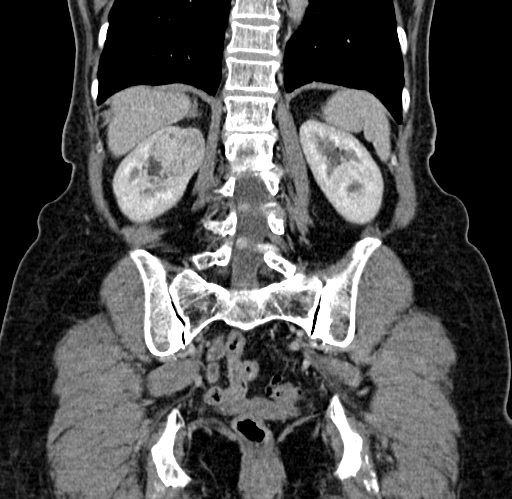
Venous-phase CT, coronal reformat, soft-tissue window (W 350, L 50).
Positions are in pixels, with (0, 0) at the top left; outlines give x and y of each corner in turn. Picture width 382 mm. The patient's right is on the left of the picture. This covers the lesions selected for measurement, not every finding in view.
A mass in the right kidney is seen (41 mm in long axis, about 105 HU); <outline>195 127 202 134 204 145 199 167 185 176 169 175 156 159 154 145 167 133</outline>.
Pathology of the mass in the right kidney: clear cell RCC.